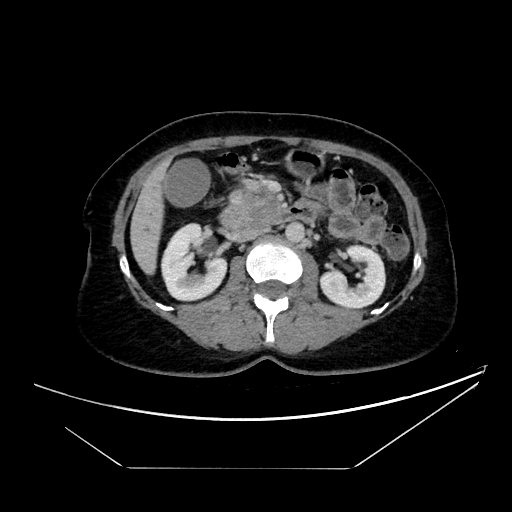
TECHNIQUE: Axial slice of a contrast-enhanced CT (venous phase), soft-tissue window.
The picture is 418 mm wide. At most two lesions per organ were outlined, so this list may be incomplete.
FINDINGS: The picture shows a tumor in the head of the pancreas, 2.9 cm in long axis.
IMPRESSION: The tumor in the head of the pancreas proved to be ductal adenocarcinoma of the pancreas.